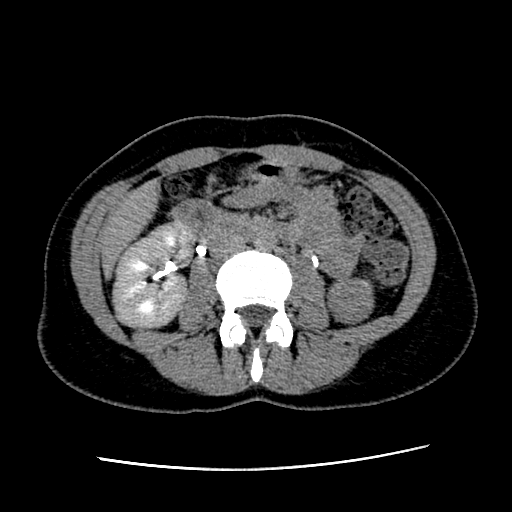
Delayed-phase CT, axial slice, soft-tissue window.
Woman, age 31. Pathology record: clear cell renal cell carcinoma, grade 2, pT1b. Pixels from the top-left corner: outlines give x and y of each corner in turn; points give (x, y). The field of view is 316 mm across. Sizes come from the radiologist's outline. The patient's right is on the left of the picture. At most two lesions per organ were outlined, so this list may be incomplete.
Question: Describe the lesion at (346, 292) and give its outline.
Answer: Mass in the left kidney, 32 mm in long axis; <outline>355 277 369 281 374 291 374 304 368 317 354 323 345 323 335 320 327 305 327 294 330 286 335 282 345 278</outline>.